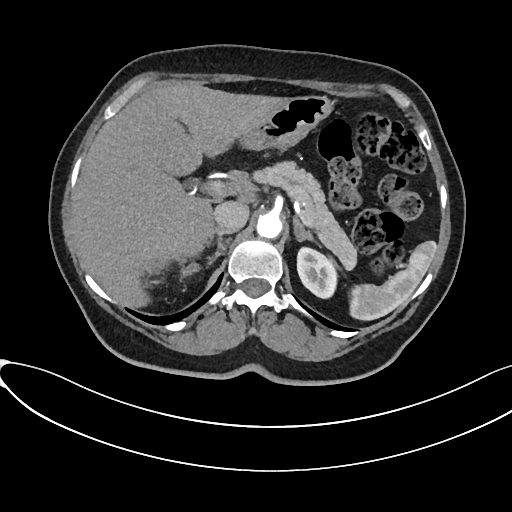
Picture 1: Arterial-phase CT, axial slice, soft-tissue window (W 400, L 40).
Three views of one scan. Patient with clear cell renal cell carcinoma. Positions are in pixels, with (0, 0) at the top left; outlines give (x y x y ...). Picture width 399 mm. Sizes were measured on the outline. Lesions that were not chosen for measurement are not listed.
- Outer part of the mass in the right kidney: 2.1 × 1.6 cm; outline (165 255 168 264 161 274 149 275 143 270 143 262 148 256)
- Lesion in the left adrenal gland: 1.4 × 0.9 cm, averaging 50 HU; outline (296 224 300 224 305 231 306 236 302 240 297 240 295 236 294 227)
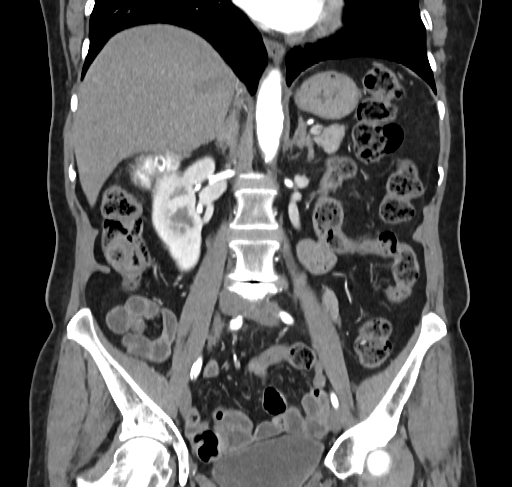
Picture 2: Contrast-enhanced CT (arterial phase), coronal reformat, soft-tissue window (W 400, L 40).
- Outer part of the mass in the right kidney: 4.2 × 2.7 cm; outline (148 146 170 146 176 148 177 161 174 172 150 174 150 176 153 178 150 179 149 183 145 187 139 186 135 183 136 179 132 174 138 156 148 156 154 151 138 148)
- Lesion in the left adrenal gland: 1.6 × 0.9 cm, about 50 HU; outline (297 127 305 127 303 145 296 145 293 138)
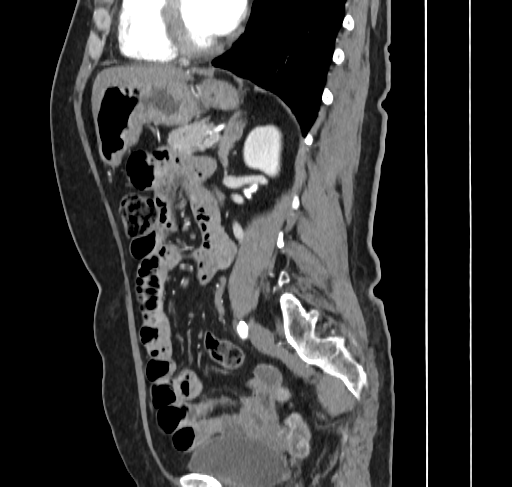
Picture 3: Sagittal reformat of a contrast-enhanced CT (arterial phase), soft-tissue window (W 400, L 40).
- Lesion in the left adrenal gland: 2.3 × 1.2 cm, averaging 55 HU; outline (239 121 244 121 245 124 239 138 235 141 233 145 226 145 222 139 225 137 225 133 229 130 228 127 233 126)
In three dimensions the lesion in the left adrenal gland is 1.4 × 0.9 cm across and 1.9 cm from top to bottom, with a volume near 1.3 mL.